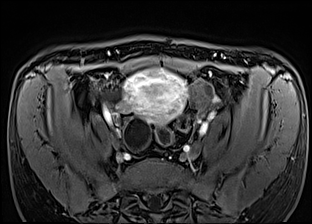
Picture 1: Oblique axial slice of a post-contrast fat-suppressed T1-weighted MRI.
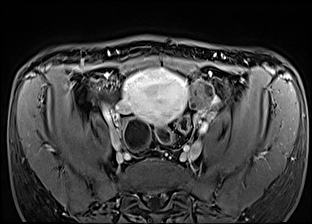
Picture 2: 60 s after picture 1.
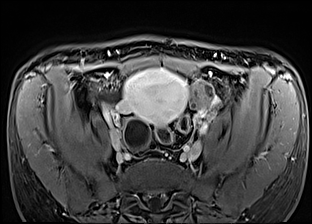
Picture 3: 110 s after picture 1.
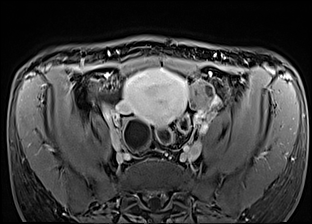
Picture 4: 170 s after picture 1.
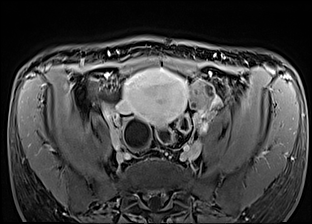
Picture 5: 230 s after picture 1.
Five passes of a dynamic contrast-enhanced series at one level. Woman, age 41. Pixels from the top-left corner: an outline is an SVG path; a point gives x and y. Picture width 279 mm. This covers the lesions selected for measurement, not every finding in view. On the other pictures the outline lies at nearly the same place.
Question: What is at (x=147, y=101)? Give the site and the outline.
Answer: Uterus with the tumor inside it, 66 × 54 mm; outline M147 68H164L183 78L187 89V104L174 121L165 125H154L134 111L121 113L117 105L122 100L124 84L127 79Z.
The tumor in the uterus proved to be endometrioid adenocarcinoma of the endometrium.